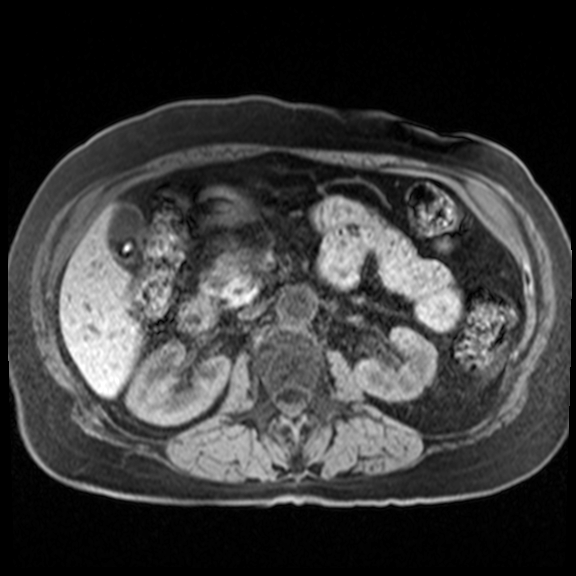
Picture 1: Fat-suppressed T1-weighted MRI, axial slice. 340 mm wide.
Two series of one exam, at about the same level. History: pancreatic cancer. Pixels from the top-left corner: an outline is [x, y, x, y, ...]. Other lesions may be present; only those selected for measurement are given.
A pancreatic mass is seen (32 × 17 mm); outline [239, 250, 249, 251, 253, 254, 253, 262, 234, 275, 228, 285, 217, 288, 207, 283, 205, 274, 211, 262, 225, 254].
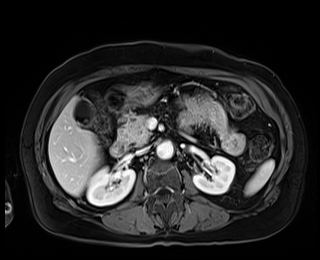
Picture 2: Post-contrast fat-suppressed T1-weighted MRI, axial slice. 380 mm wide.
A pancreatic mass is seen (26 × 14 mm); outline [142, 116, 146, 120, 146, 124, 141, 127, 139, 135, 134, 136, 132, 135, 131, 132, 133, 120, 135, 118].